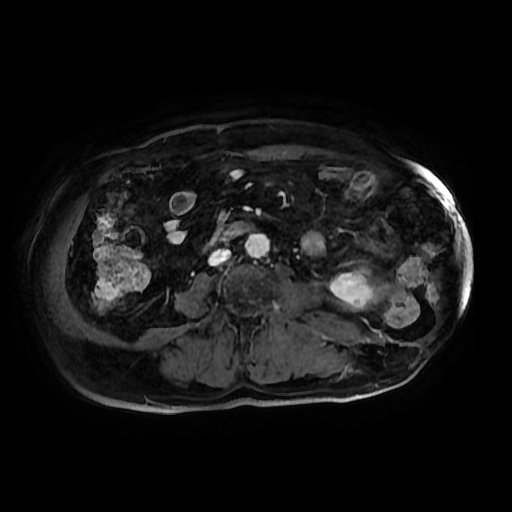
Picture 1: Post-contrast fat-suppressed T1-weighted MRI, axial slice.
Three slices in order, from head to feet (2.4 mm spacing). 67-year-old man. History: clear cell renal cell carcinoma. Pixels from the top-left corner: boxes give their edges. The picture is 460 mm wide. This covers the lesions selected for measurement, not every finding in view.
FINDINGS: Left renal mass: 38 × 29 mm; box (left=330, top=272, right=371, bottom=307).
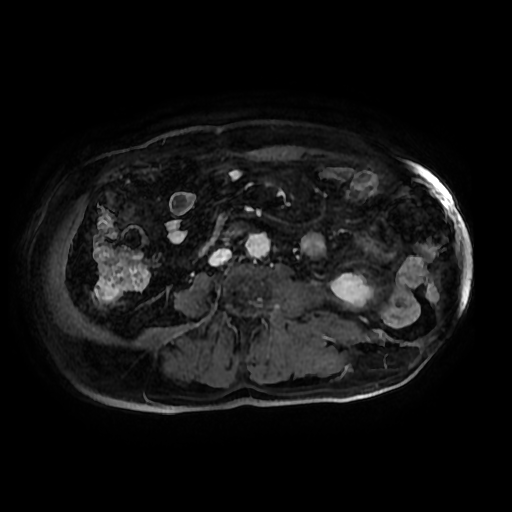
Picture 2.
FINDINGS: Left renal mass: 38 mm in long axis; box (left=331, top=273, right=372, bottom=306).
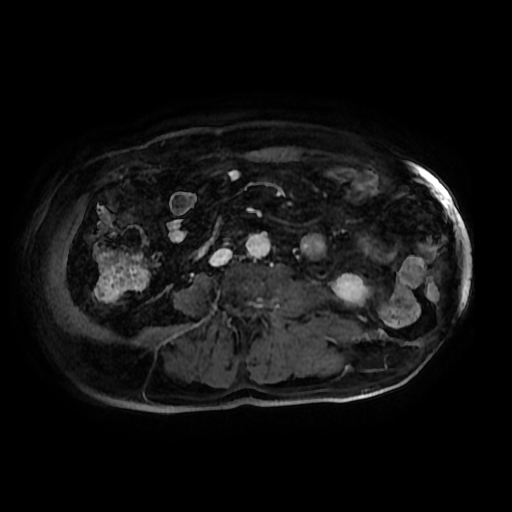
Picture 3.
FINDINGS: The picture shows a left renal mass, 34 × 25 mm; box (left=332, top=274, right=368, bottom=305).